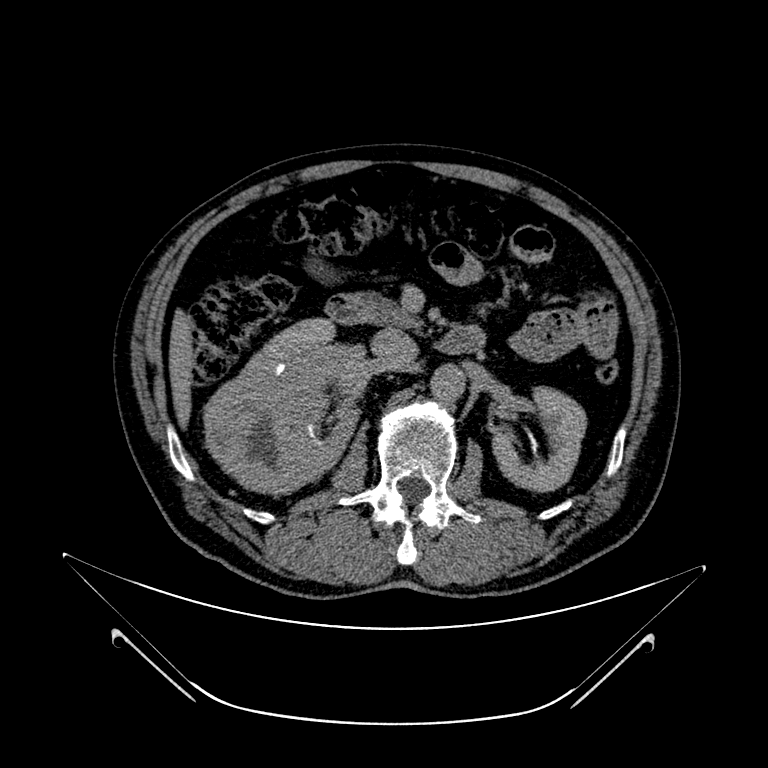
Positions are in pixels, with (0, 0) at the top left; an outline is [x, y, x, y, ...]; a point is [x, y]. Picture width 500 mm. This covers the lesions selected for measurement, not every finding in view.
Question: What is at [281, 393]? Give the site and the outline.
Answer: Outlined region in the right kidney, 114 × 88 mm; outline [288, 345, 328, 345, 350, 349, 357, 360, 354, 384, 356, 421, 348, 444, 331, 469, 314, 482, 286, 494, 260, 492, 233, 479, 213, 456, 205, 431, 204, 412, 216, 391, 244, 372, 257, 354, 267, 349].
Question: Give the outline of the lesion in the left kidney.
Answer: Outline [552, 429, 560, 429, 566, 436, 567, 446, 562, 453, 552, 451, 546, 436], 17 × 13 mm.
Axial slice of a contrast-enhanced CT (delayed phase), soft-tissue window (W 300, L 70), mean of 3 thin slices.